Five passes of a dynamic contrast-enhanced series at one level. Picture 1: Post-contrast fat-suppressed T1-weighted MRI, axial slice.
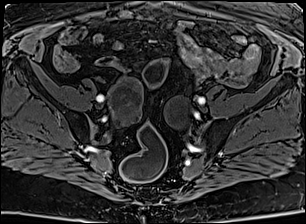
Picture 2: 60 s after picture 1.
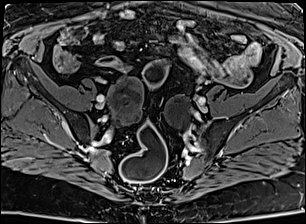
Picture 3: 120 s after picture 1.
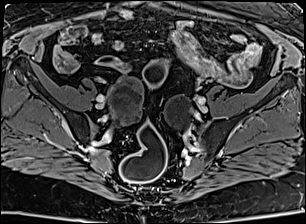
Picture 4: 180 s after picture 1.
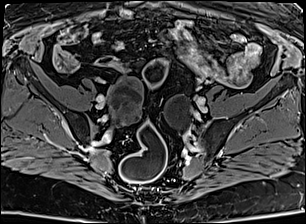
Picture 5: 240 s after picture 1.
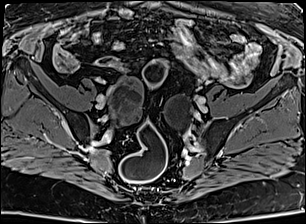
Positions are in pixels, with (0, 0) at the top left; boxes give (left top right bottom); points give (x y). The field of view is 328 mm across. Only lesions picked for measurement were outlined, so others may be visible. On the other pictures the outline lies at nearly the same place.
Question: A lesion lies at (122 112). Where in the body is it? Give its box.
Answer: Mass in the right ovary, 5.8 cm in long axis; box (107 76 144 127).
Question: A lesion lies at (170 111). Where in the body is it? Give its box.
Answer: Edge of the left ovarian lesion, 3.9 × 2.7 cm; box (163 94 189 129).
Compared with picture 1, the mass in the right ovary has a signal of 1.1× on picture 2, 1.1× on picture 3, 1.1× on picture 4 and 1.2× on picture 5.